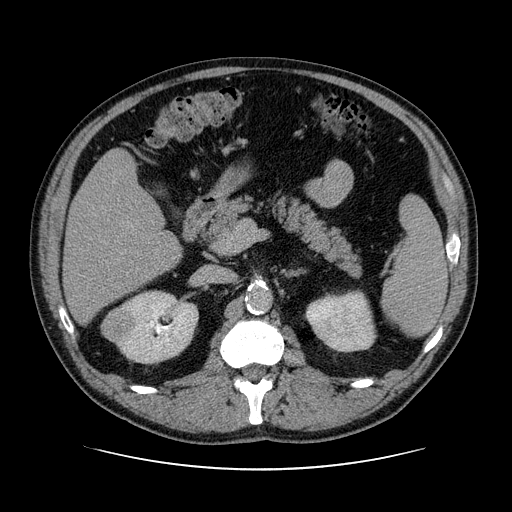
Picture 1: Axial slice of a delayed-phase CT, soft-tissue window.
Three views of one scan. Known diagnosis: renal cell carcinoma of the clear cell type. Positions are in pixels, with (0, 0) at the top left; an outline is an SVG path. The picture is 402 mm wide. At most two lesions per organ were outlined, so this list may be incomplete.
[{"finding": "tumor in the right kidney", "details": "3.0 × 2.6 cm", "outline": "M115 308H125L130 310L134 314L136 321L133 333L129 338L121 341H111L104 336L101 331V325L110 310Z"}]
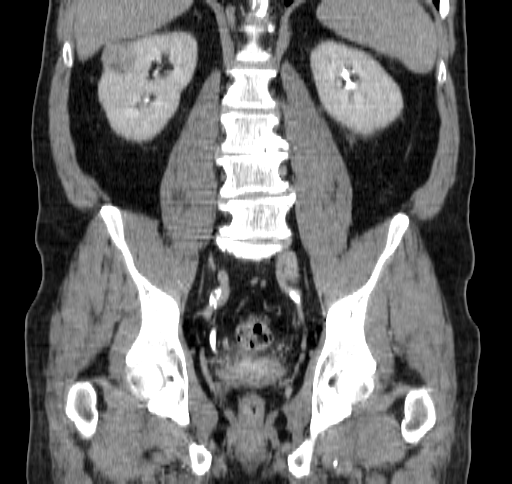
Picture 2: Coronal reformat of a delayed-phase CT, soft-tissue window (W 350, L 50).
[{"finding": "tumor in the right kidney", "details": "3.3 × 2.9 cm", "outline": "M128 41L134 45L136 58L132 75H113L105 68L101 56L107 42Z"}]
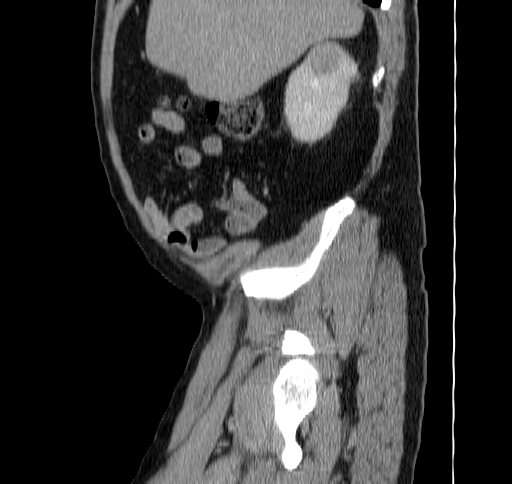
Picture 3: Contrast-enhanced CT (delayed phase), sagittal reformat, soft-tissue window (W 350, L 50).
[{"finding": "tumor in the right kidney", "details": "3.3 × 2.7 cm", "outline": "M320 41H334L339 45L341 52V65L334 75H311L308 62V55L314 45Z"}]
Whole tumor in the right kidney: 3.0 × 2.6 cm across and 2.8 cm from top to bottom; volume about 12 mL.